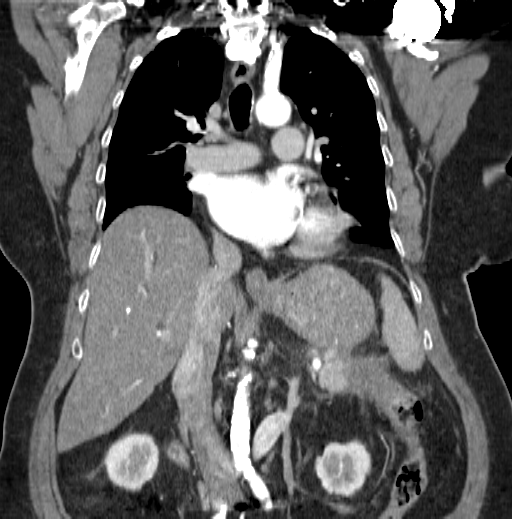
Coronal reformat of a contrast-enhanced CT, soft-tissue window.
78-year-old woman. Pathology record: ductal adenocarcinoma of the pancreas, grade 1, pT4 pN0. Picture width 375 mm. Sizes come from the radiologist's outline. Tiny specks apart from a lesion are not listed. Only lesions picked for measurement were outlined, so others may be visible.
Measured lesion: A pancreatic tail mass is seen (46 × 27 mm).